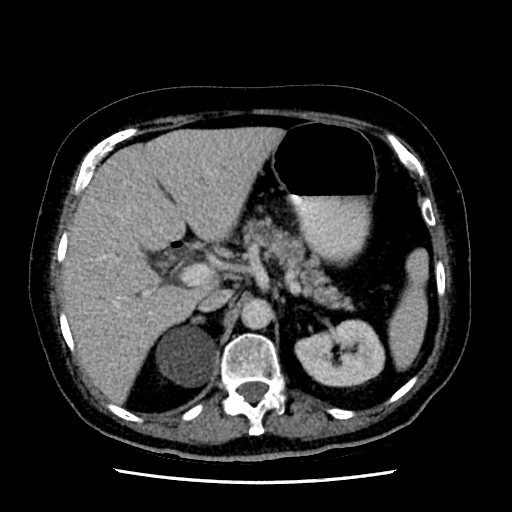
Picture 1: Contrast-enhanced CT, axial slice, soft-tissue window (W 300, L 70).
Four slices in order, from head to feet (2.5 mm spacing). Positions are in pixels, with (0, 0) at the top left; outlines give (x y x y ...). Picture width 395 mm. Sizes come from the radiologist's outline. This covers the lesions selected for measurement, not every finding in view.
FINDINGS:
1. The picture shows the outlined region along the pancreatic duct (part 1 of 3), outline (254 223 268 223 277 227 280 233 280 237 276 241 269 241 254 235 251 231 251 227).
2. The picture shows the outlined region along the pancreatic duct (part 2 of 3), outline (286 242 293 242 302 247 302 254 295 258 288 257 283 253 282 246).
3. Outlined region along the pancreatic duct (part 3 of 3): outline (308 267 318 270 318 280 311 282 307 281 304 277 304 269).
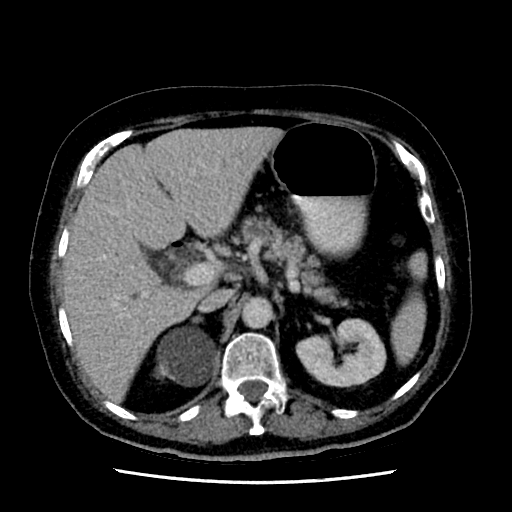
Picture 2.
FINDINGS: The picture shows the edge of the outlined region along the pancreatic duct, outline (253 223 264 223 268 225 269 227 269 231 269 233 261 236 249 236 245 233 245 228 248 225).
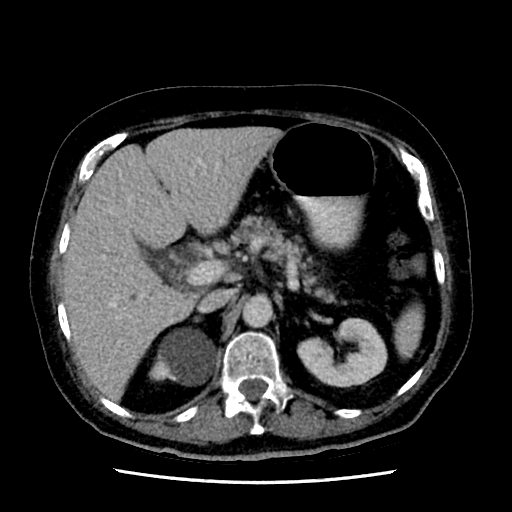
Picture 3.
FINDINGS: The picture shows the outer part of the outlined region along the pancreatic duct, outline (247 223 257 223 263 226 263 230 262 233 253 237 246 237 240 233 239 229 240 226).
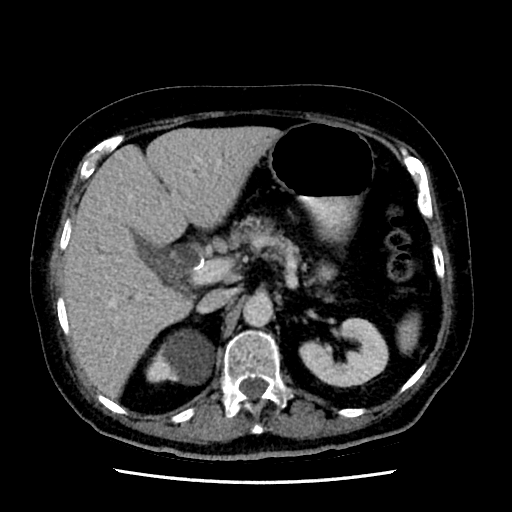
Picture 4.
FINDINGS: The outer part of the outlined region along the pancreatic duct is seen; outline (244 224 254 224 257 229 254 235 248 237 238 237 235 234 235 230 237 226).